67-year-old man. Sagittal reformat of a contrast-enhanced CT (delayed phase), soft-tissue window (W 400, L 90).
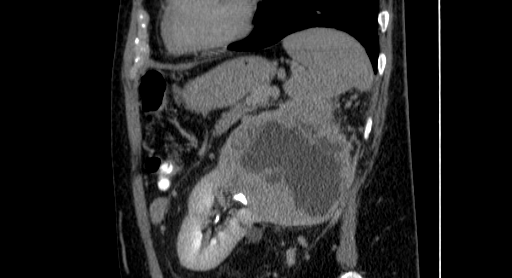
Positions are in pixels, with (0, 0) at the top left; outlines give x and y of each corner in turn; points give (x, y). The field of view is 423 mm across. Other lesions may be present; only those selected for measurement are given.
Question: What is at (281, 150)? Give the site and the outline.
Answer: Left renal mass, 117 mm in long axis, about 55 HU; <outline>297 97 326 98 336 102 332 105 332 115 342 133 352 143 350 165 342 198 329 217 310 226 284 226 260 220 235 200 229 187 217 174 217 165 226 139 241 122 261 111 275 109 279 104</outline>.
The left renal mass proved to be clear cell RCC.